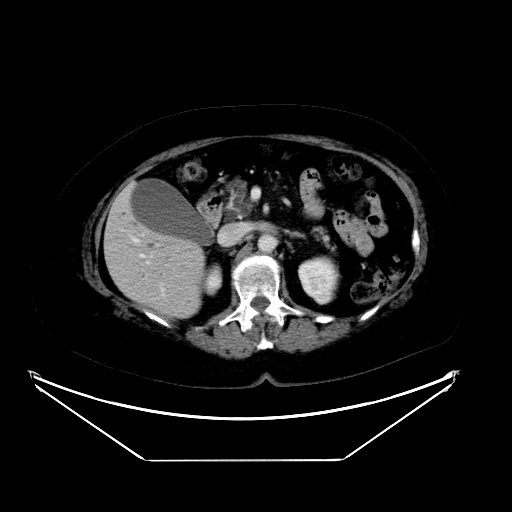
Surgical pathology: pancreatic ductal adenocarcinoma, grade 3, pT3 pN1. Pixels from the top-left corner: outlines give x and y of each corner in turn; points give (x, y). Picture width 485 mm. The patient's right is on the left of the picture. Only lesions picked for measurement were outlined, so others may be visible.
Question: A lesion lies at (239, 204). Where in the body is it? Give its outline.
Answer: Tumor in the head of the pancreas, 3.6 cm in long axis; <outline>236 179 242 179 246 181 246 184 242 200 245 204 250 206 251 210 250 213 242 216 238 214 233 206 232 191 227 188 228 182</outline>.
Contrast-enhanced CT, axial slice, soft-tissue window.